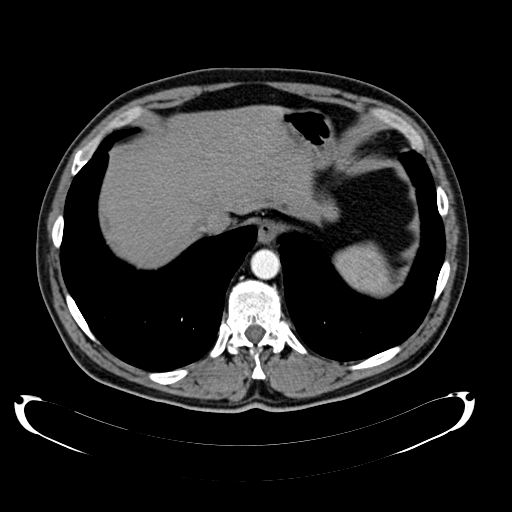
Picture 1: Axial slice of an arterial-phase CT, soft-tissue window (W 350, L 50), mean of 3 thin slices.
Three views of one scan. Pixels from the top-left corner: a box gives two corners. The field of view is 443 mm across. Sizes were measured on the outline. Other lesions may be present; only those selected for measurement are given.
- Hepatic lesion: 17 × 10 mm, averaging 20 HU; box x1=276 y1=201 x2=294 y2=212
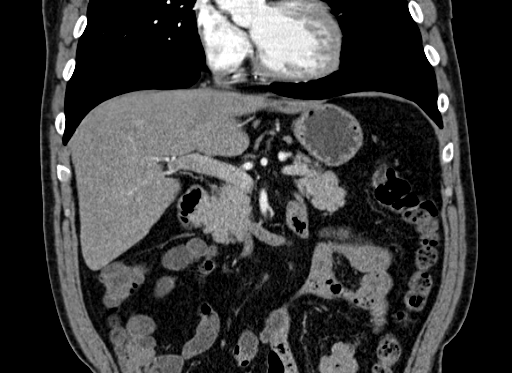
Picture 2: Contrast-enhanced CT (arterial phase), coronal reformat, soft-tissue window (W 350, L 50).
- Hepatic lesion: 16 × 5 mm; box x1=276 y1=103 x2=294 y2=108
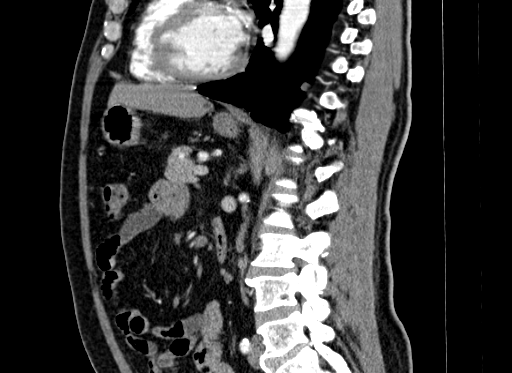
Picture 3: Contrast-enhanced CT (arterial phase), sagittal reformat, soft-tissue window (W 350, L 50).
- Hepatic lesion: 10 × 5 mm; box x1=201 y1=103 x2=212 y2=108
Whole hepatic lesion: 17 × 10 mm across and 5 mm from top to bottom; volume about 0.4 mL.